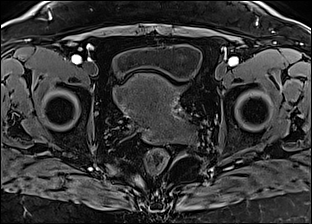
Picture 1: Fat-suppressed T1-weighted MRI, axial slice.
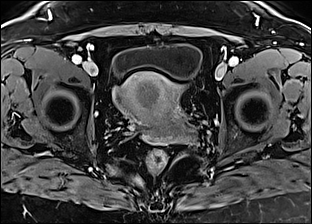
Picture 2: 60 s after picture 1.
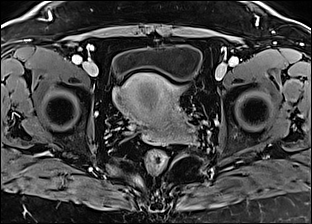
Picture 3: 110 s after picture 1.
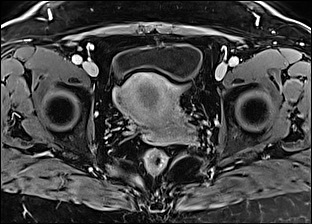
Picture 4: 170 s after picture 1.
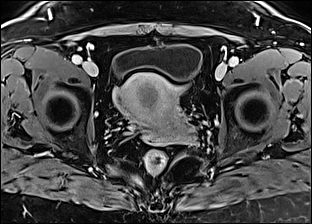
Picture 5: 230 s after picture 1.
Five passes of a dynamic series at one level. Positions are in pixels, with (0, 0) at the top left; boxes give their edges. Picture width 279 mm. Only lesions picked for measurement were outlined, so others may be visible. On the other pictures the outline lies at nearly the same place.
[{"finding": "tumor-bearing uterus", "details": "49 mm in long axis", "box": "(left=121, top=72, right=173, bottom=122)"}]
Compared with picture 1, the tumor-bearing uterus has a signal of 1.8× on picture 2, 1.9× on picture 3, 1.9× on picture 4 and 2.0× on picture 5.
The tumor in the uterus proved to be endometrioid endometrial carcinoma.